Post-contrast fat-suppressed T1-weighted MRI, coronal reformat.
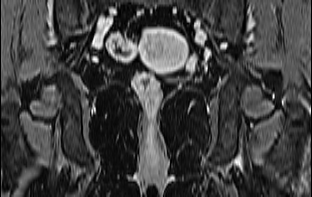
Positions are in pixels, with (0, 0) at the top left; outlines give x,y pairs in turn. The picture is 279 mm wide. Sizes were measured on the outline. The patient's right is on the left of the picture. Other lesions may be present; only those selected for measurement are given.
- Tumor-bearing uterus: 48 × 43 mm; outline (146,27,167,27,184,36,188,50,187,57,181,68,170,73,157,73,144,64,139,55,139,44,143,30)
The tumor in the uterus proved to be endometrioid adenocarcinoma of the endometrium.